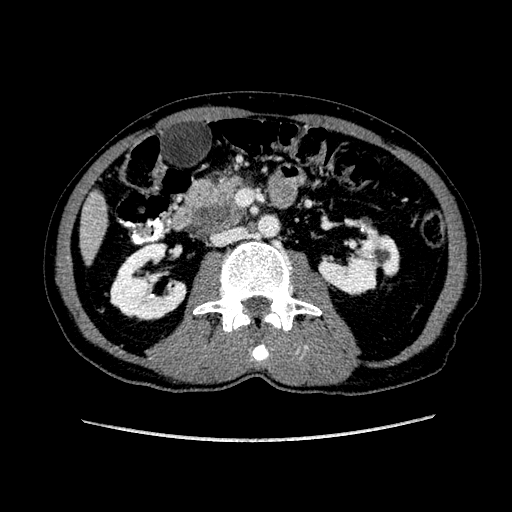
Picture 1: Axial slice of a contrast-enhanced CT (venous phase), soft-tissue window.
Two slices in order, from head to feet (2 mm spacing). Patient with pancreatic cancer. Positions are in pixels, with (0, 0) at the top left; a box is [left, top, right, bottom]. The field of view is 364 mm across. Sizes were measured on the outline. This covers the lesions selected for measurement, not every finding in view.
FINDINGS: A mass in the pancreas is seen (4.2 cm in long axis); box [187, 202, 244, 239].
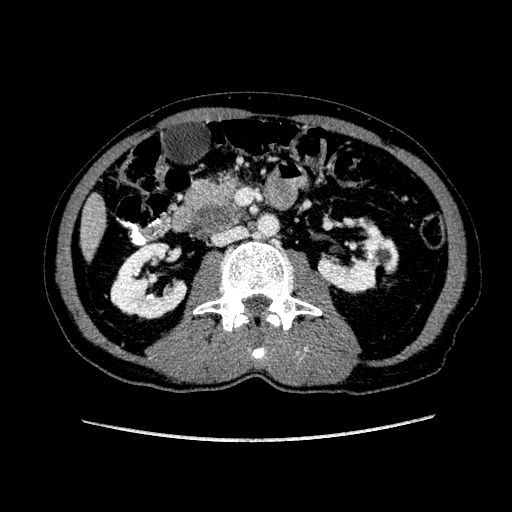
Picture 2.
FINDINGS: The picture shows a mass in the pancreas, 4.2 × 2.2 cm; box [189, 203, 241, 238].